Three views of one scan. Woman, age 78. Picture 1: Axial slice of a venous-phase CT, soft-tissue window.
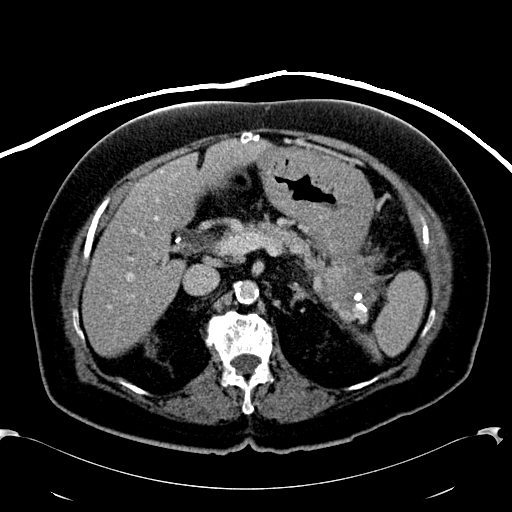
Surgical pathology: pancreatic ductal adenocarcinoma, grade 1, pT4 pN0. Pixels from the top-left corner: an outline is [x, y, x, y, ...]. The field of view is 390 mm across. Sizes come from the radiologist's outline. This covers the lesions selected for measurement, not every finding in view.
Selected for measurement:
- Tumor in the tail of the pancreas: 4.9 × 4.6 cm; outline [371, 255, 375, 258, 372, 272, 377, 296, 373, 302, 365, 304, 363, 302, 361, 290, 355, 290, 353, 312, 344, 313, 324, 291, 321, 280, 322, 271, 333, 261, 346, 257]
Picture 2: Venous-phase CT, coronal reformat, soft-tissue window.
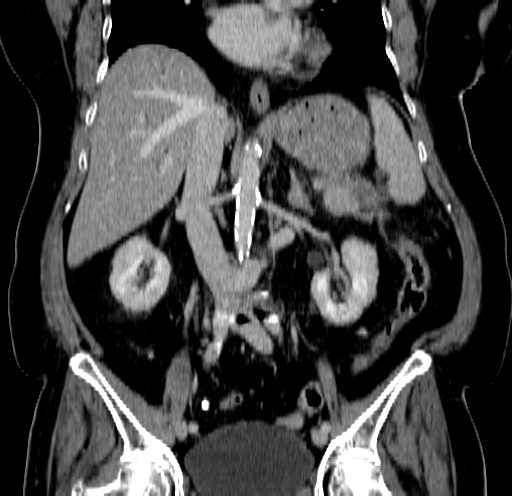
- Tumor in the tail of the pancreas: 4.7 × 3.3 cm; outline [352, 169, 367, 174, 371, 178, 371, 183, 377, 186, 380, 195, 374, 198, 370, 215, 358, 216, 354, 213, 356, 201, 340, 192, 327, 191, 321, 182, 339, 170]
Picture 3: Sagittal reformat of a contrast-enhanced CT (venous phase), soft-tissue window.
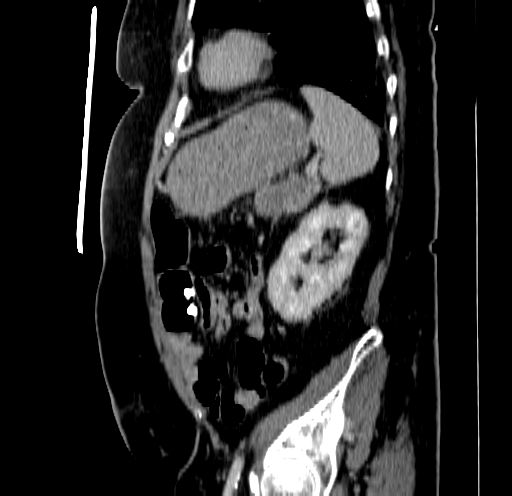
- Tumor in the tail of the pancreas: 5.1 cm in long axis; outline [290, 169, 295, 170, 302, 178, 303, 183, 311, 185, 318, 190, 306, 196, 284, 201, 286, 213, 282, 216, 259, 215, 258, 206, 253, 200, 257, 186, 278, 180, 277, 174]
Over the whole scan the tumor in the tail of the pancreas measures 5.0 × 4.6 cm across and 3.6 cm from top to bottom, about 23 mL.